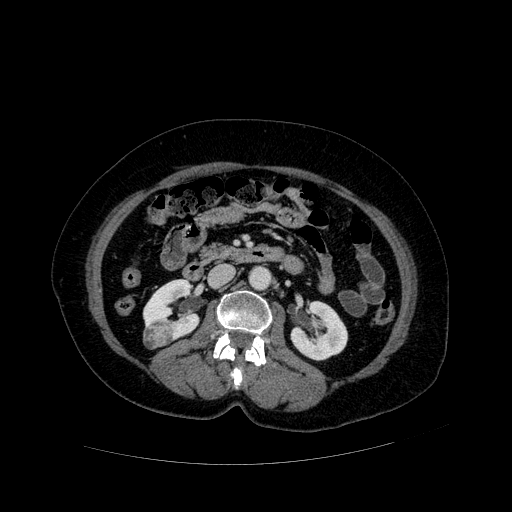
Picture 1: Contrast-enhanced CT (venous phase), axial slice, soft-tissue window (W 400, L 90).
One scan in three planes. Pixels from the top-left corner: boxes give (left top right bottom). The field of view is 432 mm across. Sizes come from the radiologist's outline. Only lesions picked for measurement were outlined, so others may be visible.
Selected for measurement: A right renal lesion is seen (2.9 × 2.4 cm, mean 100 HU); box (143 319 174 349).
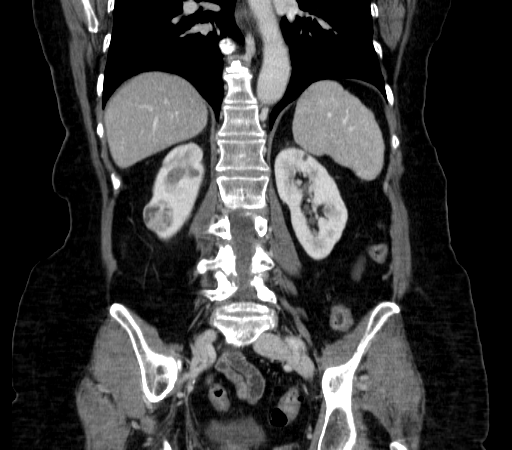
Picture 2: Coronal reformat of a venous-phase CT, soft-tissue window (W 400, L 90).
The picture shows a right renal lesion, 2.9 × 2.7 cm, mean 110 HU; box (143 200 174 231). The picture shows a tumor in the right kidney, 1.9 × 1.4 cm, averaging 85 HU; box (166 167 186 184).
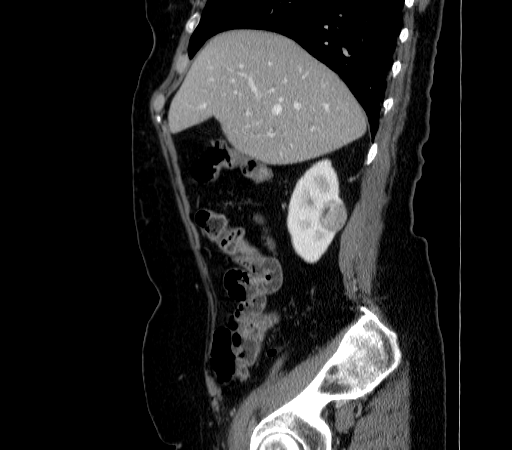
Picture 3: Contrast-enhanced CT (venous phase), sagittal reformat, soft-tissue window (W 400, L 90).
Right renal lesion: 2.8 cm in long axis, about 120 HU; box (319 200 346 231).
In three dimensions the right renal lesion is 3.0 × 2.4 cm across and 2.8 cm from top to bottom, with a volume near 9.6 mL.
Pathology of the tumor in the right kidney: renal cell carcinoma of the clear cell type.